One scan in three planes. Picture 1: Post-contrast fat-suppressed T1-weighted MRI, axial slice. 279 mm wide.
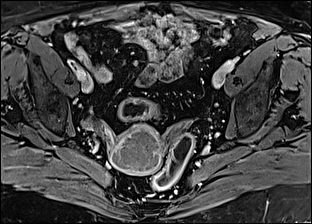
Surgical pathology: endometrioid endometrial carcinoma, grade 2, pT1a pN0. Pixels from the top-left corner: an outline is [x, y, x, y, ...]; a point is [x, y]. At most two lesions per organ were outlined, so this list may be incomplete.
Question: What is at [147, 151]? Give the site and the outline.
Answer: Tumor in the uterus, 4.4 × 3.7 cm; outline [141, 130, 155, 136, 160, 152, 158, 163, 153, 169, 131, 171, 114, 165, 112, 160, 113, 152, 131, 133].
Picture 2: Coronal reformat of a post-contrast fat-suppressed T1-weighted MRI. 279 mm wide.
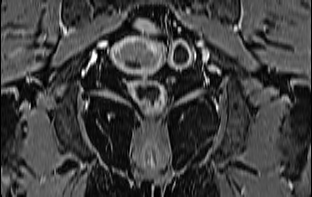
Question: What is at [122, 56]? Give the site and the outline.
Answer: Tumor in the uterus, 4.2 × 2.8 cm; outline [129, 40, 143, 40, 154, 45, 160, 52, 158, 62, 151, 66, 143, 66, 139, 71, 133, 71, 118, 62, 113, 52].
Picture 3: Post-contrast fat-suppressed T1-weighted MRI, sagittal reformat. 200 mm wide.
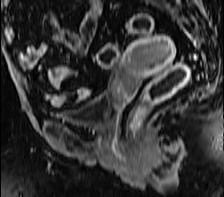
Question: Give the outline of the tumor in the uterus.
Answer: Outline [147, 40, 165, 40, 170, 45, 170, 55, 160, 66, 151, 71, 126, 71, 123, 68, 127, 56, 135, 45], 4.7 × 2.6 cm.
In three dimensions the tumor in the uterus is 4.4 × 3.7 cm across and 2.8 cm from top to bottom, with a volume near 24 mL.